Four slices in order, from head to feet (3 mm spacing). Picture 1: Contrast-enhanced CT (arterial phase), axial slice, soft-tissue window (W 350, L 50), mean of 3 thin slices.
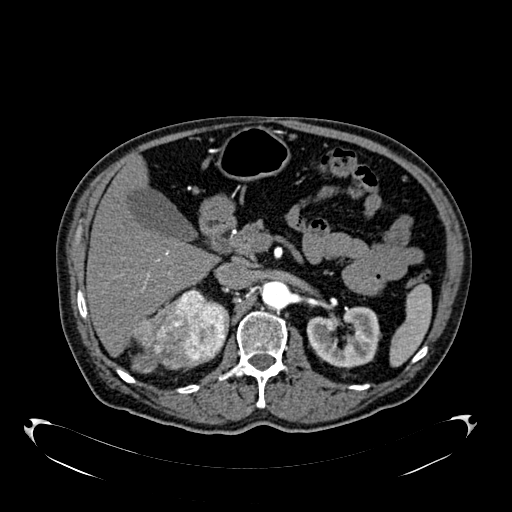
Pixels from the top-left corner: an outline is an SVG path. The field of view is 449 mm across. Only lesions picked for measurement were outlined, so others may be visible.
[{"finding": "right renal mass", "details": "61 × 53 mm, mean 65 HU", "outline": "M161 310L171 311L183 328L185 364L175 369H167L161 364L150 372L137 371L132 361L141 349L133 332L134 325Z"}, {"finding": "tumor in the right kidney", "details": "65 mm in long axis, mean 130 HU", "outline": "M187 291L198 292L224 307L228 313V330L224 343L217 354L205 362H195L188 359L184 351L186 332L182 321L175 311V305L179 296Z"}]
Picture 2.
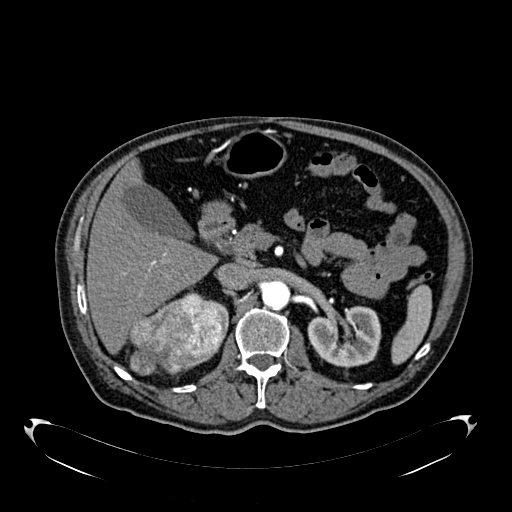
[{"finding": "right renal mass", "details": "67 × 60 mm, averaging 65 HU", "outline": "M164 308L178 310L188 326V363L186 367L172 374L158 371L143 375L134 372L130 365L135 349L130 336L132 324Z"}, {"finding": "tumor in the right kidney", "details": "57 × 30 mm, about 125 HU", "outline": "M191 294L199 296L204 304L218 308L222 318L220 340L215 349L204 357H194L188 352L190 326L182 311L181 303L185 296Z"}]
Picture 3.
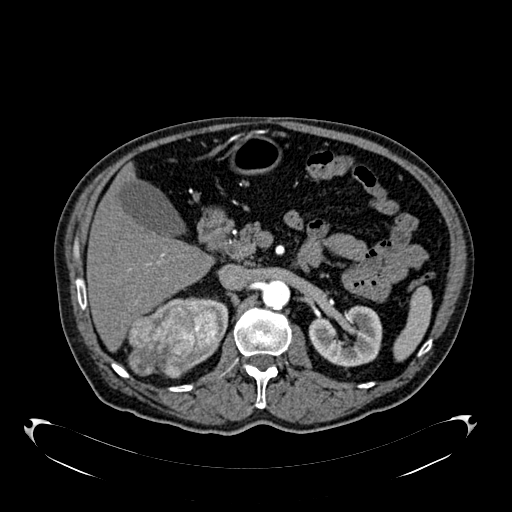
[{"finding": "right renal mass", "details": "70 × 64 mm, averaging 70 HU", "outline": "M177 308L184 310L193 331L190 367L183 374L172 377L160 373L139 375L134 372L129 363L132 349L128 333L131 324L138 318L161 310Z"}, {"finding": "outer part of the tumor in the right kidney", "details": "48 × 21 mm", "outline": "M193 298L198 299L203 307L215 312L217 322L214 341L202 351L195 350L194 322L187 306L188 300Z"}]
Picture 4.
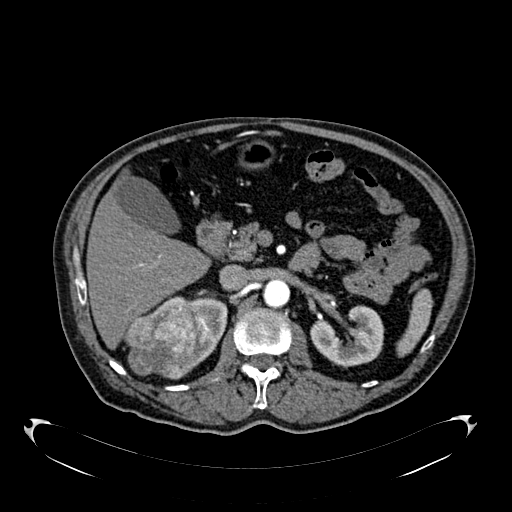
[{"finding": "right renal mass", "details": "73 mm in long axis, about 65 HU", "outline": "M168 309L189 311L196 333L194 366L184 375L173 379L152 373L139 375L132 372L127 361L129 348L125 339L130 323L142 316Z"}, {"finding": "outer part of the tumor in the right kidney", "details": "27 × 10 mm", "outline": "M200 313L203 314L205 317L208 327L207 336L204 342L202 343L199 340L196 322V316L197 314Z"}]
The tumor in the right kidney proved to be clear cell renal cell carcinoma.